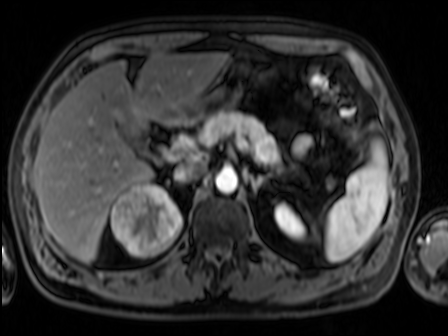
Picture 1: Axial slice of a post-contrast fat-suppressed T1-weighted MRI.
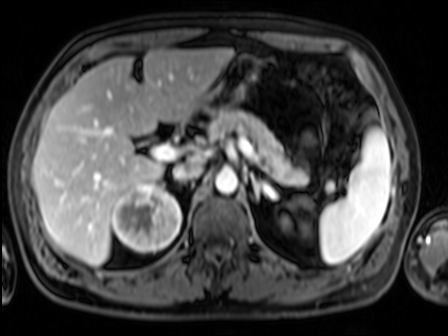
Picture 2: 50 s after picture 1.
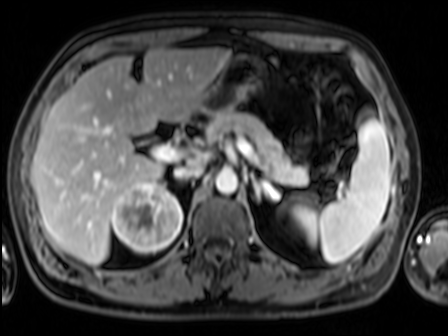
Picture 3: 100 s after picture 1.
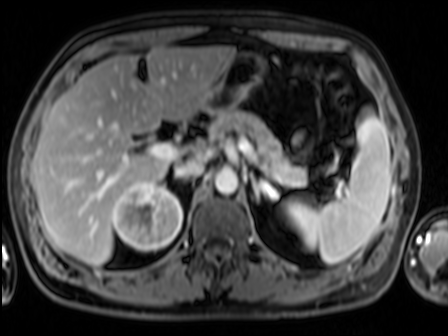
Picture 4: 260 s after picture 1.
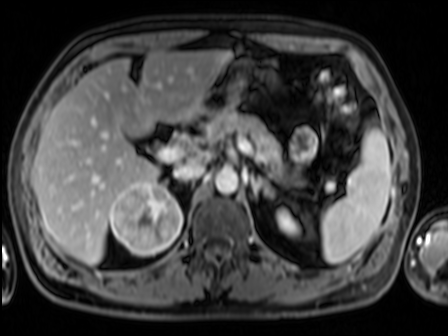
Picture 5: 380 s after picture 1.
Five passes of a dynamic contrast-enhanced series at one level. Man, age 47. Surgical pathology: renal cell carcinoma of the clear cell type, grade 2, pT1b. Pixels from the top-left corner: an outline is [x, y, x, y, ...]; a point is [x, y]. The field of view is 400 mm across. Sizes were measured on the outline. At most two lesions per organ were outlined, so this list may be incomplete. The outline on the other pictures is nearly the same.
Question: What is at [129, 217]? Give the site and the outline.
Answer: Mass in the right kidney, 68 × 66 mm; outline [143, 182, 164, 186, 177, 202, 183, 217, 179, 234, 174, 242, 163, 251, 150, 255, 139, 255, 125, 248, 113, 233, 108, 217, 116, 195, 125, 188].
Compared with picture 1, the mass in the right kidney has a signal of 1.2× on picture 2, 1.3× on picture 3, 1.2× on picture 4 and 1.2× on picture 5.